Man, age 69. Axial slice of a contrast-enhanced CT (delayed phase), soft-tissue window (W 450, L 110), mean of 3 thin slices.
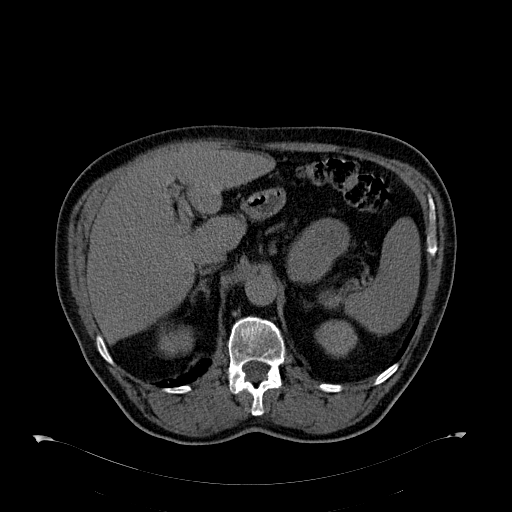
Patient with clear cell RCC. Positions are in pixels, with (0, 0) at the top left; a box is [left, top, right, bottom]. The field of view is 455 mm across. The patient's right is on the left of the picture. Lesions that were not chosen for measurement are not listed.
The picture shows a retroperitoneal lymph node, 8 mm in short axis, averaging 15 HU; box [268, 244, 276, 255].